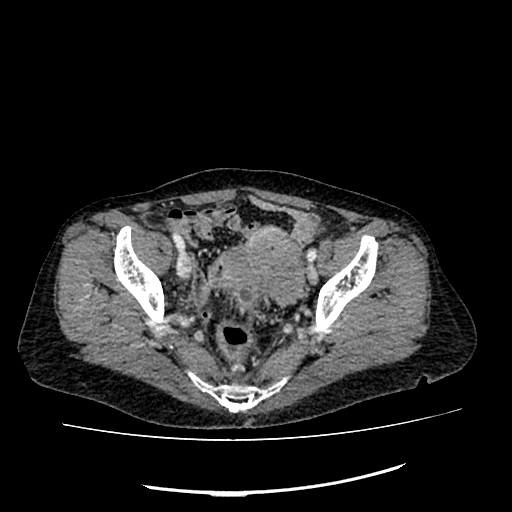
Picture 1: Contrast-enhanced CT, axial slice, soft-tissue window (W 360, L 60).
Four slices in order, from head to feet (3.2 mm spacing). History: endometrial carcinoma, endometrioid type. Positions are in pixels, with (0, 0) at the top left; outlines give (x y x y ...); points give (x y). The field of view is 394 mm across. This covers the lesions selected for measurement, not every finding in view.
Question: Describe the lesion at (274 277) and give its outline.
Answer: Pelvic mass, 63 mm in long axis, averaging 65 HU; outline (241 248 263 252 287 251 294 254 301 262 303 272 297 298 288 305 279 305 245 294 230 262 231 250).
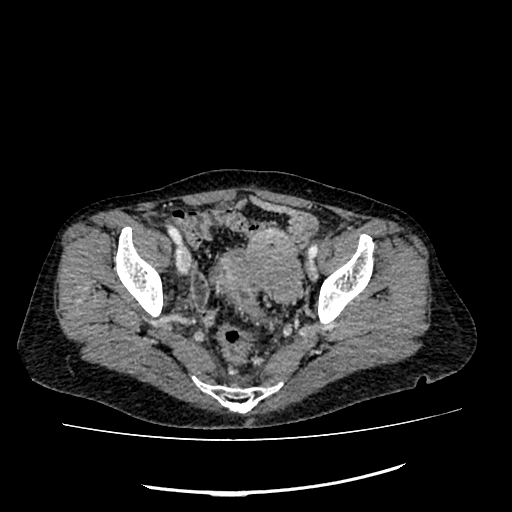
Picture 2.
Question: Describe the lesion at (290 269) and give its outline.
Answer: Pelvic mass, 63 × 40 mm, averaging 70 HU; outline (287 248 293 251 303 276 299 297 283 303 262 291 245 287 233 266 232 250 270 252).
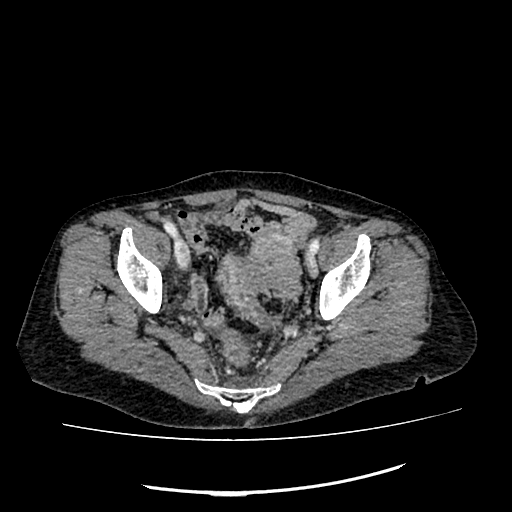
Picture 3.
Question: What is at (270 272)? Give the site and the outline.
Answer: Outer part of the pelvic mass, 39 mm in long axis; outline (243 258 276 258 285 265 286 278 281 286 274 289 259 292 248 291 242 288 238 280 238 263).
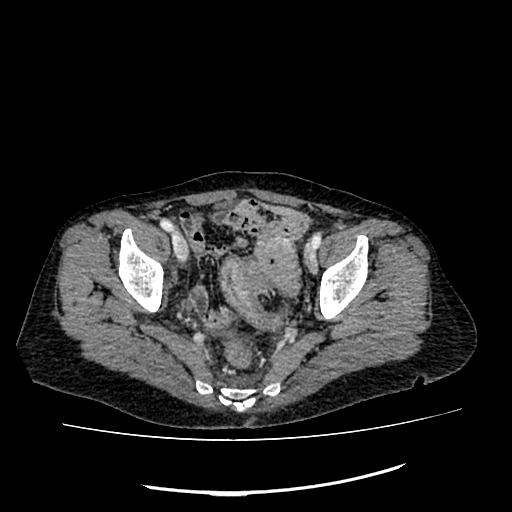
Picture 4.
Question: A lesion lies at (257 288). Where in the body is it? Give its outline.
Answer: Outer part of the pelvic mass, 32 mm in long axis; outline (255 261 266 266 276 278 277 283 275 289 267 293 254 294 246 290 240 278 240 269 242 263).